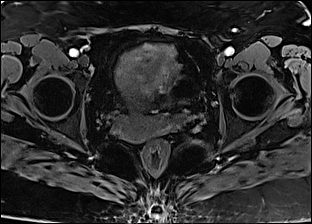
Picture 1: Axial slice of a post-contrast fat-suppressed T1-weighted MRI.
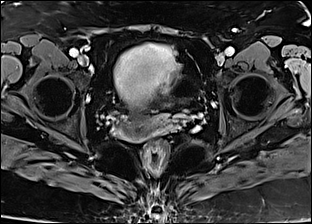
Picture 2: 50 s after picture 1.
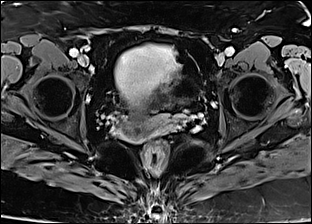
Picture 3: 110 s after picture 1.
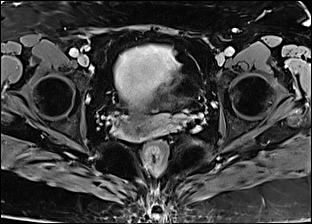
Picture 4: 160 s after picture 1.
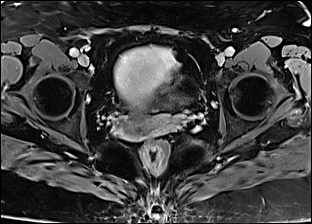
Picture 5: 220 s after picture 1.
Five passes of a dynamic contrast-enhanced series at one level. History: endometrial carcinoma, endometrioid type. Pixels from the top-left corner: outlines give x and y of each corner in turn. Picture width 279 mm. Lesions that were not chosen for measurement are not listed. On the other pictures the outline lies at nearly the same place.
[{"finding": "uterus", "details": "62 × 46 mm", "outline": "<outline>149 45 169 48 176 63 150 100 136 107 127 103 121 97 114 81 114 67 119 55 129 49</outline>"}]
Compared with picture 1, the uterus has a signal of 2.3× on picture 2, 2.4× on picture 3, 2.4× on picture 4 and 2.3× on picture 5.